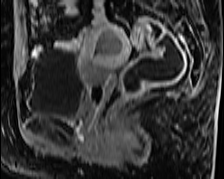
Sagittal reformat of a post-contrast fat-suppressed T1-weighted MRI.
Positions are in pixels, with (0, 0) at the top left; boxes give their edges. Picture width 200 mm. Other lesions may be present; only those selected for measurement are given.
The tumor-bearing uterus is seen (4.4 cm in long axis); box (left=81, top=25, right=130, bottom=71).
The tumor in the uterus proved to be endometrial carcinoma, endometrioid type.